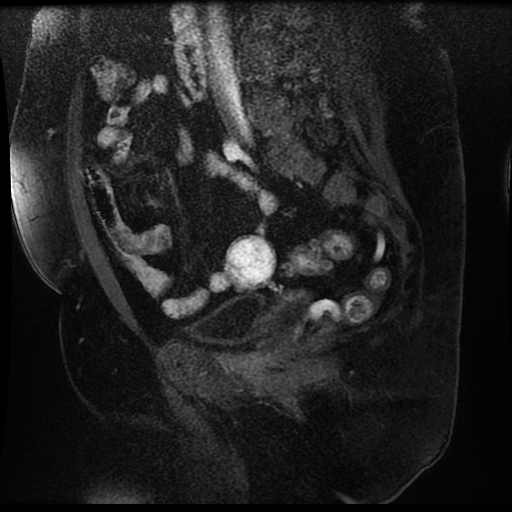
Picture 1: Sagittal slice of a post-contrast fat-suppressed T1-weighted MRI.
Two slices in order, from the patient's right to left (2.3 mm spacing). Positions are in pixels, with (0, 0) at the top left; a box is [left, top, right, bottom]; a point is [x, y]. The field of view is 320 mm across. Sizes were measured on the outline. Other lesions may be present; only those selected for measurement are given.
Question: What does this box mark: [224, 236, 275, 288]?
Answer: Tumor-bearing uterus, 3.5 × 3.3 cm.
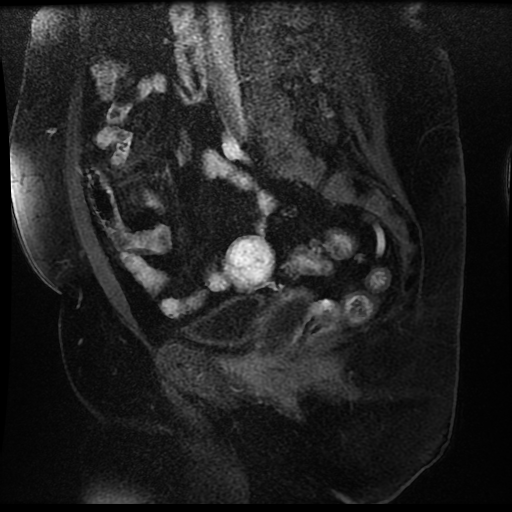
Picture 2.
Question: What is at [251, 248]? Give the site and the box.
Answer: Tumor-bearing uterus, 3.5 cm in long axis; box [222, 235, 274, 289].
The tumor in the uterus proved to be endometrial carcinoma, endometrioid type.